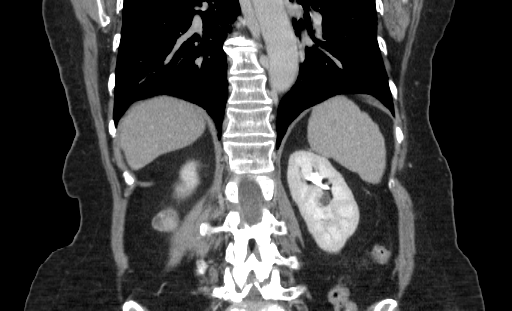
Delayed-phase CT, coronal reformat, soft-tissue window (W 400, L 50).
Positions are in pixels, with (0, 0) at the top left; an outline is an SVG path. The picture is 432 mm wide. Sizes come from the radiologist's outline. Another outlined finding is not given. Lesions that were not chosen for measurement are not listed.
Measured lesion: A lesion in the right kidney is seen (2.3 cm in long axis); outline M162 210H171L177 215L178 221L174 229L158 230L152 224L153 219L157 213Z.